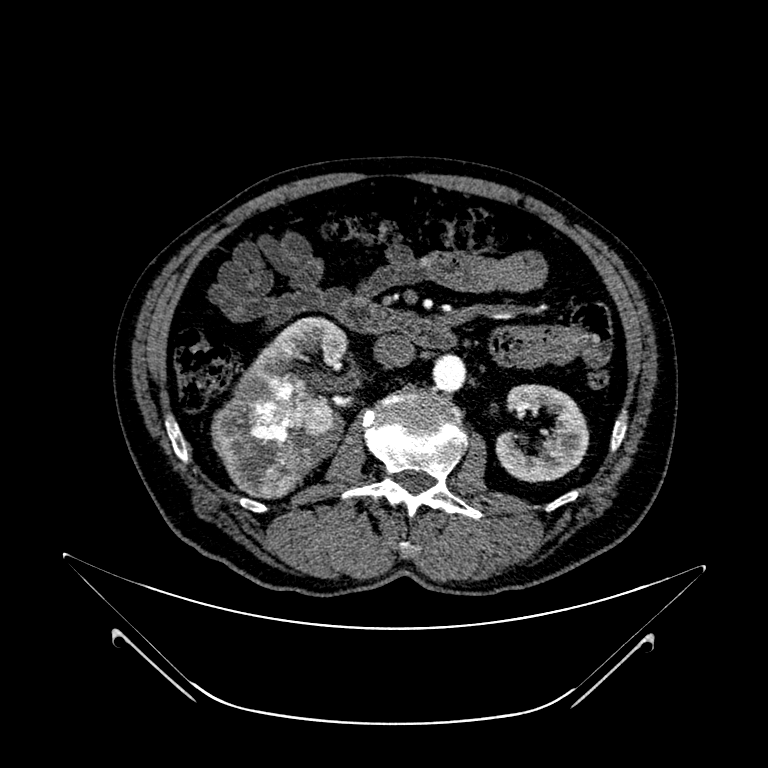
Picture 1: Contrast-enhanced CT (arterial phase), axial slice, soft-tissue window (W 300, L 70).
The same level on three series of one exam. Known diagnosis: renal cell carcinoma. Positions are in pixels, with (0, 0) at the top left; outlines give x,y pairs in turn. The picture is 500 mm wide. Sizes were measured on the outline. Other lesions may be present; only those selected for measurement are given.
The picture shows the outlined region in the right kidney, 91 × 84 mm, averaging 85 HU; outline (267,360,285,361,297,365,308,372,313,383,315,394,326,400,344,421,342,435,335,450,287,493,275,497,251,495,234,484,213,445,211,432,215,414,245,372,253,365). The outer part of the left renal mass is seen (12 × 11 mm); outline (551,435,556,436,559,439,559,445,556,451,551,452,545,448,544,441,546,437).
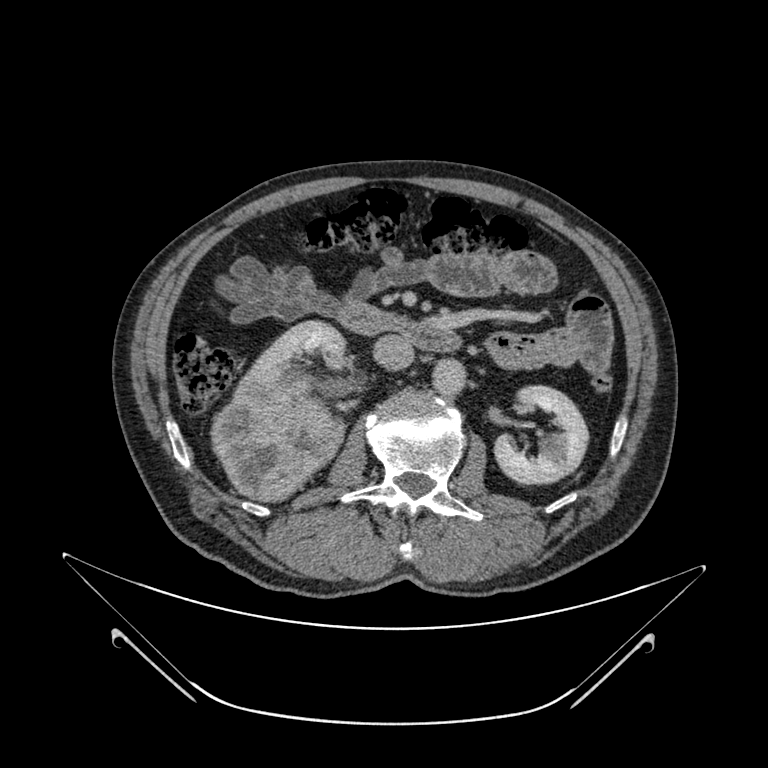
Picture 2: Venous-phase CT, axial slice, soft-tissue window (W 400, L 50).
The picture shows the outlined region in the right kidney, 89 × 85 mm, averaging 75 HU; outline (261,366,284,369,305,378,310,383,317,401,328,413,339,419,342,427,340,442,318,473,301,489,285,499,268,502,255,501,235,490,217,457,212,439,214,419,227,404,241,378). Lesion in the left kidney: 21 × 21 mm, about 60 HU; outline (551,432,565,435,569,445,567,457,559,462,549,462,542,458,539,453,538,446,543,435).
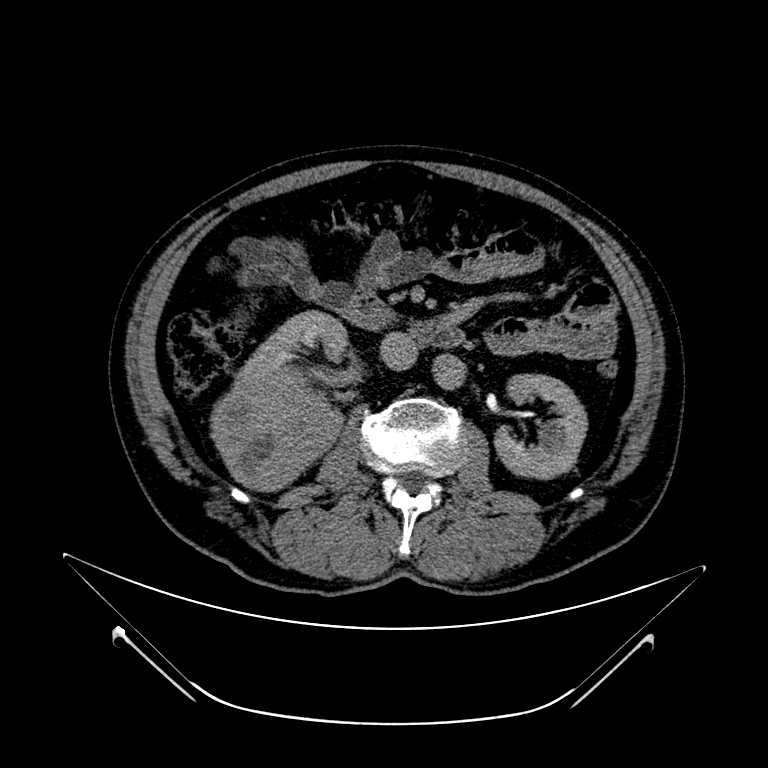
Picture 3: Axial slice of a contrast-enhanced CT (delayed phase), soft-tissue window (W 300, L 70), mean of 3 thin slices.
Outlined region in the right kidney: 88 × 77 mm, about 55 HU; outline (277,365,300,366,305,370,315,389,340,412,341,425,336,438,307,470,288,485,270,490,255,490,241,486,233,480,215,445,212,433,213,407,236,380,247,374). The picture shows a lesion in the left kidney, 25 × 20 mm, about 40 HU; outline (556,420,564,423,567,429,567,443,565,448,559,454,553,456,548,456,542,453,539,449,538,444,538,432,547,422).
The outlined region in the right kidney measures 85 HU on picture 1 (arterial phase), 75 HU on picture 2 (venous phase) and 55 HU on picture 3 (delayed phase).